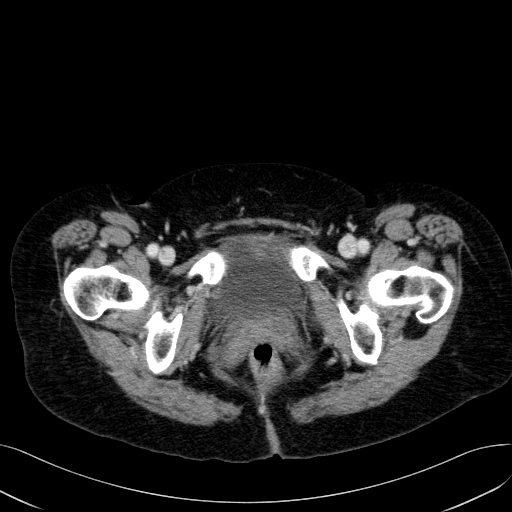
Axial slice of a CT, soft-tissue window (W 350, L 50).
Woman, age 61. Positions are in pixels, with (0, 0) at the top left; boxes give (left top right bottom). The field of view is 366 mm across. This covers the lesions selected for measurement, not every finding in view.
The picture shows the outer part of the outlined region in the uterus, 2.3 cm in long axis; box (223 340 246 368).